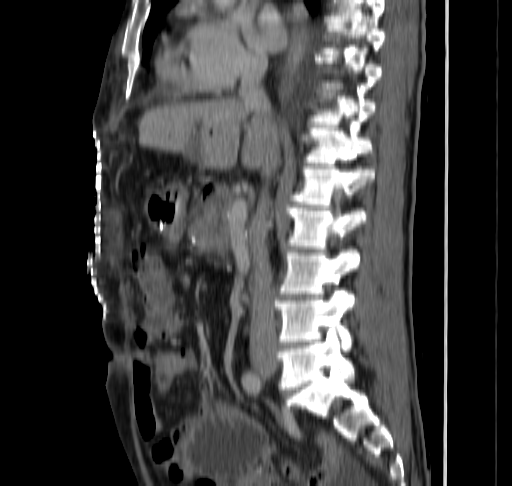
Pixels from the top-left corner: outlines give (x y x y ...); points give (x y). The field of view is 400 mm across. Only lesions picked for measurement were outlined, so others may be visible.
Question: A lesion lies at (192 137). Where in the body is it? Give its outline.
Answer: Hepatic mass, 2.9 cm in long axis; outline (186 131 200 131 202 134 205 159 199 165 190 162 181 152 183 135).
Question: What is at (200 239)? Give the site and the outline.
Answer: Mass in the pancreas, 3.8 cm in long axis; outline (203 214 219 215 216 221 220 228 214 232 226 234 228 238 229 248 219 248 208 255 192 254 192 250 199 248 188 232 193 221).
Tissue diagnosis of the mass in the pancreas: pancreatic ductal adenocarcinoma.
Contrast-enhanced CT, sagittal reformat, soft-tissue window.